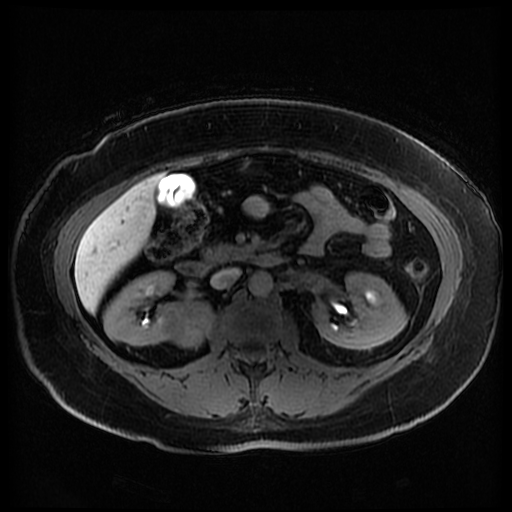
Picture 1: Axial slice of a post-contrast fat-suppressed T1-weighted MRI.
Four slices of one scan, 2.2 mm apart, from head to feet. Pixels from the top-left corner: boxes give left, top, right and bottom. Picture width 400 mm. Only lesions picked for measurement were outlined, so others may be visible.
Selected for measurement: Mass in the right kidney: 44 × 36 mm; <box>159 300 214 345</box>.
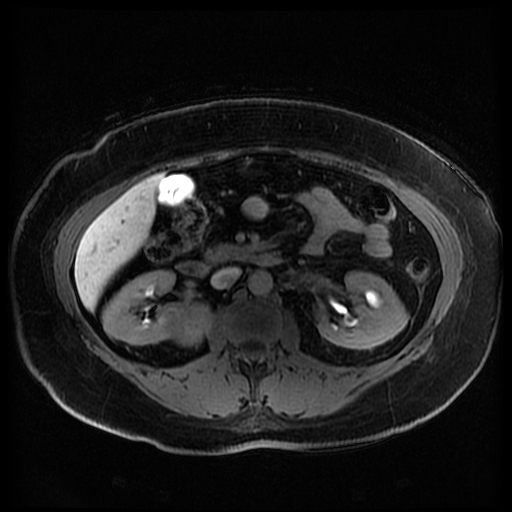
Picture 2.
The picture shows a mass in the right kidney, 42 × 35 mm; <box>159 302 212 346</box>.
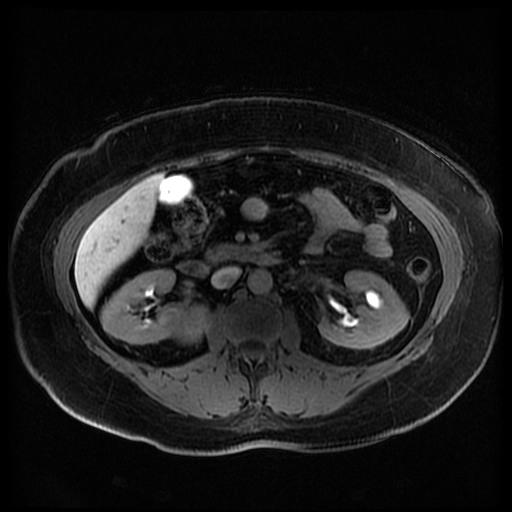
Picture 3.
The picture shows a mass in the right kidney, 41 mm in long axis; <box>158 304 209 343</box>.
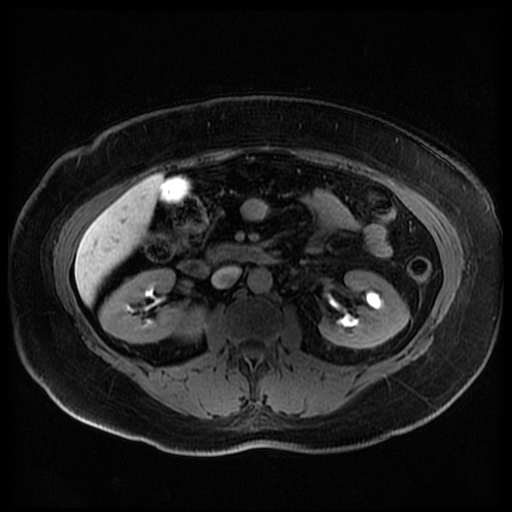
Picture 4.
A mass in the right kidney is seen (40 × 27 mm); <box>157 303 207 339</box>.